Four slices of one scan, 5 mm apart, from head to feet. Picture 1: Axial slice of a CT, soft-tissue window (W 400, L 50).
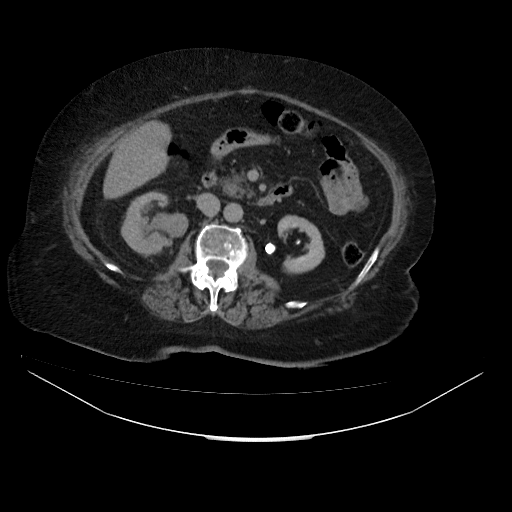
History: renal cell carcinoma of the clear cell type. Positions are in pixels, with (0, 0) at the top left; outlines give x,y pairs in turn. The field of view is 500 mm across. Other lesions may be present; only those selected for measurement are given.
Edge of the outlined region in the right kidney: 45 mm in long axis; outline (126,220,133,220,141,224,146,231,152,234,159,245,158,251,152,254,145,254,134,251,121,235,121,227,123,222).
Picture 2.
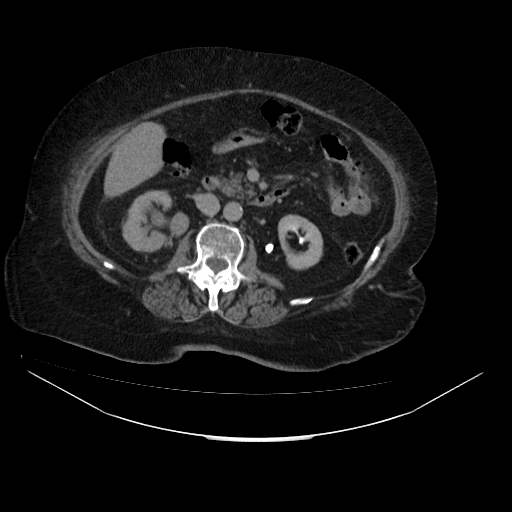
The edge of the outlined region in the right kidney is seen (38 × 21 mm); outline (128,222,138,223,142,232,153,240,154,248,150,251,143,251,134,249,128,245,123,237,121,231,122,225).
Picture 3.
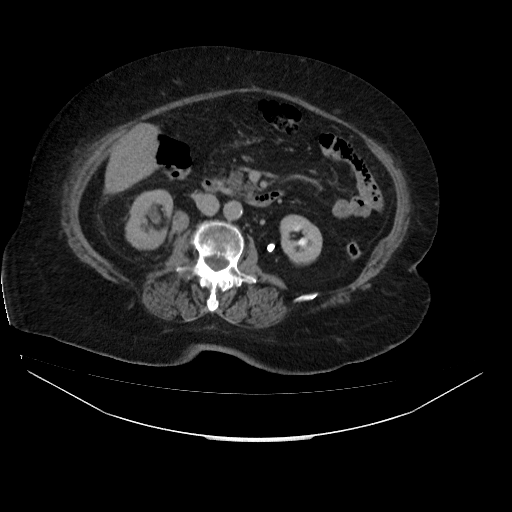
Outer part of the outlined region in the right kidney: 35 × 19 mm; outline (129,225,139,226,153,240,153,248,143,249,130,244,124,233,125,227).
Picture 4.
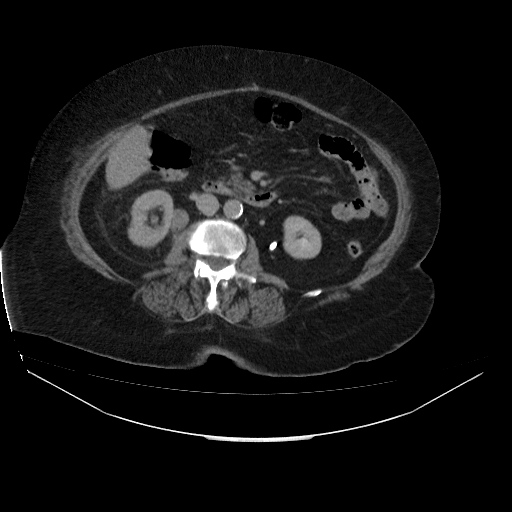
The picture shows the outer part of the outlined region in the right kidney, 30 mm in long axis; outline (136,226,145,230,153,242,153,247,140,247,136,245,130,238,128,228).